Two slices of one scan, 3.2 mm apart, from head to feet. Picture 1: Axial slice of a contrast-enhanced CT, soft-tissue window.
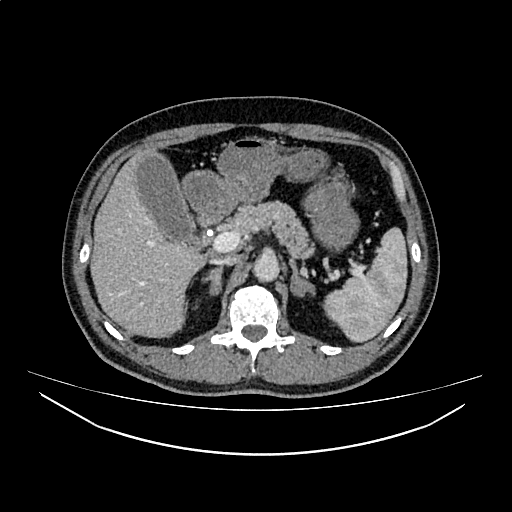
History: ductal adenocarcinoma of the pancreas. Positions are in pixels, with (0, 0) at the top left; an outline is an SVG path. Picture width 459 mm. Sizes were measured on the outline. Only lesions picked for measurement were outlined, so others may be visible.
[{"finding": "outer part of the mass in the right adrenal gland", "details": "2.5 cm in long axis", "outline": "M214 268H218L220 270V289L217 294H212L210 292L211 284L209 273Z"}, {"finding": "mass in the left adrenal gland", "details": "2.7 × 1.8 cm", "outline": "M292 275H297L314 284L316 290L315 295L306 292L302 297H299L292 295L289 287Z"}]
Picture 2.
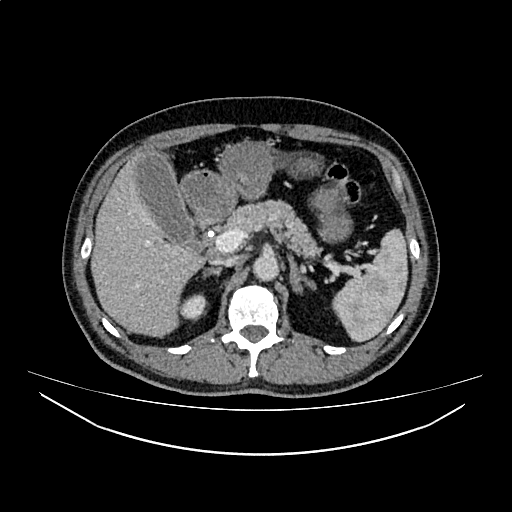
[{"finding": "mass in the left adrenal gland", "details": "3.1 × 2.0 cm", "outline": "M291 266H295L298 269L300 273L309 277L314 281L316 286V290H314L312 289L303 281L301 284L304 292V295L300 296L294 293L292 288V282L290 276V268Z"}]